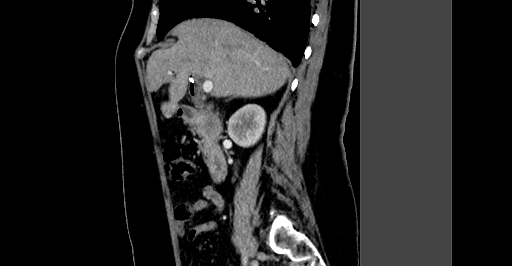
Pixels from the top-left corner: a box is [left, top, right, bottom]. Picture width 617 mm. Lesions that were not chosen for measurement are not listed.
Tumor in the head of the pancreas: 28 × 21 mm; box [197, 117, 219, 134].
The tumor in the head of the pancreas proved to be pancreatic ductal adenocarcinoma.
Contrast-enhanced CT, sagittal reformat, soft-tissue window.